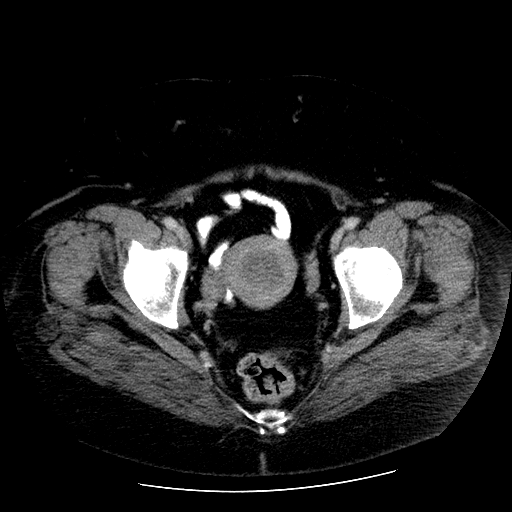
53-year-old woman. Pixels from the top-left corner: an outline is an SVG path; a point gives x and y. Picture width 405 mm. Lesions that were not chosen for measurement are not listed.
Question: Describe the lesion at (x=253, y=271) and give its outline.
Answer: Endometrial mass, 40 × 38 mm, about 60 HU; outline M260 247H268L275 250L283 256L286 264V275L282 286L268 293H254L249 291L241 283L238 277V265L241 257L249 250Z.
The endometrial mass proved to be endometrial carcinoma, endometrioid type.
Contrast-enhanced CT, axial slice, soft-tissue window (W 300, L 70).